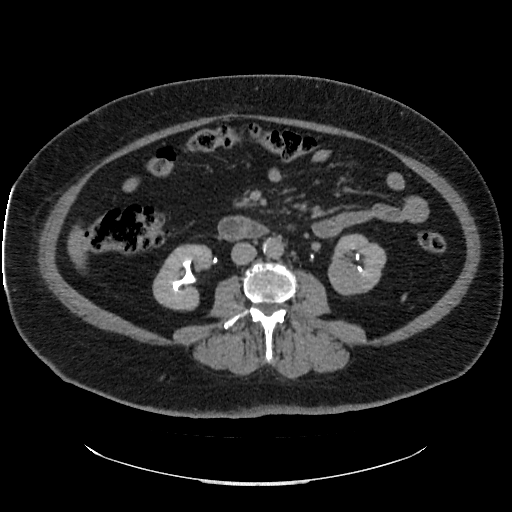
Delayed-phase CT, axial slice, soft-tissue window, mean of 3 thin slices.
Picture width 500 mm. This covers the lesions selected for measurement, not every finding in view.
Measured lesion: The picture shows a left renal mass, 4.3 cm in long axis.
Pathology of the left renal mass: clear cell renal cell carcinoma.